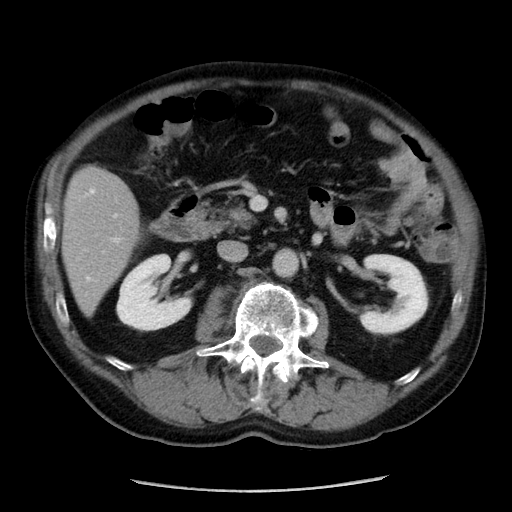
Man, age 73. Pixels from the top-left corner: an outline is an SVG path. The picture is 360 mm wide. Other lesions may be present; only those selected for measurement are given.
FINDINGS: The picture shows a tumor in the pancreas, 21 mm in long axis, averaging 35 HU; outline M236 206L242 207L254 217L257 222L256 224L246 229L239 226L230 218L229 216L231 210Z.
IMPRESSION: Pathology of the tumor in the pancreas: pancreatic ductal adenocarcinoma.
Axial slice of a venous-phase CT, soft-tissue window (W 360, L 60).